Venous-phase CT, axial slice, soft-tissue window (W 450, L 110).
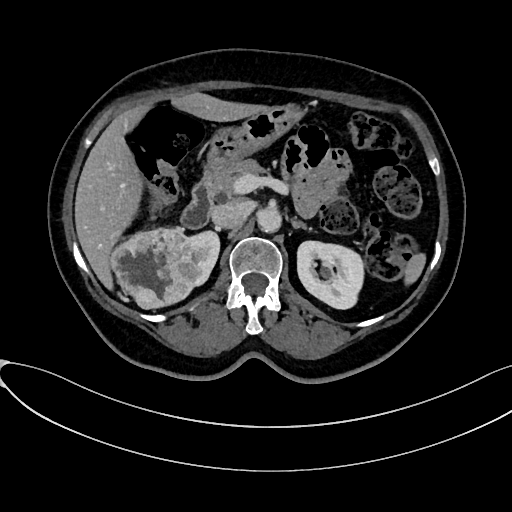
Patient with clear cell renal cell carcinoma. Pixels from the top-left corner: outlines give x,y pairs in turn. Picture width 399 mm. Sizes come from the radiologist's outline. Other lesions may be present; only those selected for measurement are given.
[{"finding": "mass in the right kidney", "details": "70 mm in long axis, mean 110 HU", "outline": "(159,229,177,231,190,242,191,256,197,266,196,278,185,298,171,304,144,309,119,283,110,261,119,245,139,234)"}]